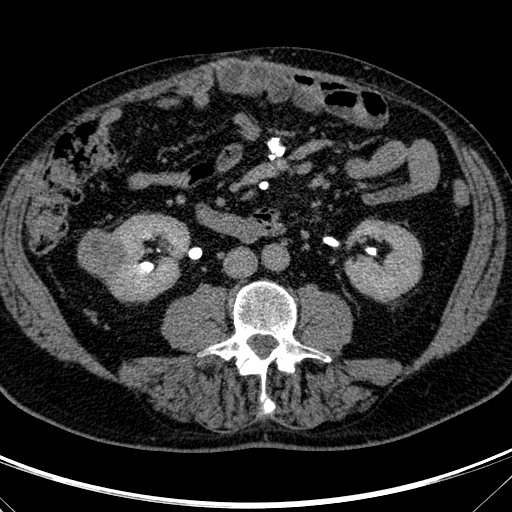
Picture 1: Delayed-phase CT, axial slice, soft-tissue window (W 360, L 60).
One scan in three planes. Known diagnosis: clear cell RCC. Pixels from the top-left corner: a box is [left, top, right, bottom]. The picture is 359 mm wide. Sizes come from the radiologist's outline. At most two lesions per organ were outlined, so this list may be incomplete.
FINDINGS: Tumor in the right kidney: 3.7 × 3.4 cm; box [77, 229, 127, 277].
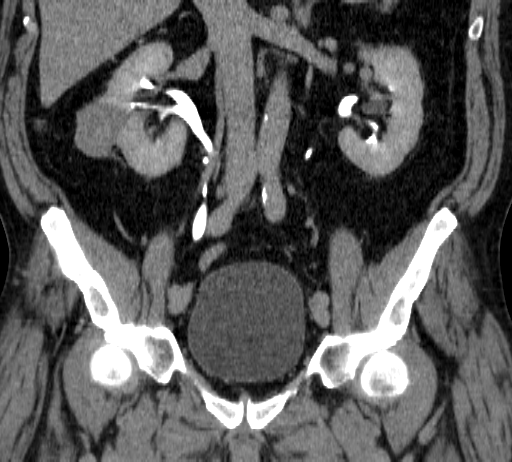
Picture 2: Contrast-enhanced CT (delayed phase), coronal reformat, soft-tissue window.
FINDINGS:
1. Tumor in the right kidney: 4.2 × 3.7 cm; box [75, 103, 127, 156].
2. Lesion in the left adrenal gland: 1.4 × 1.0 cm; box [295, 6, 309, 25].
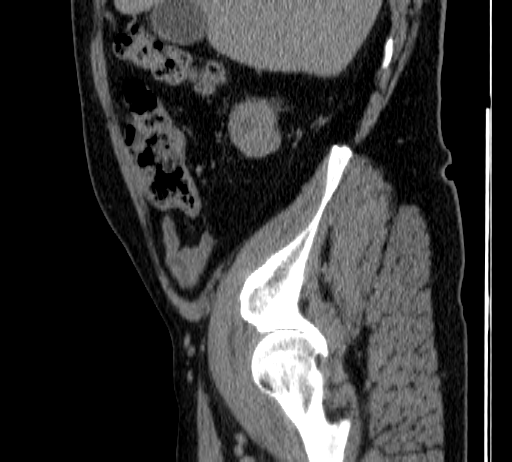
Picture 3: Contrast-enhanced CT (delayed phase), sagittal reformat, soft-tissue window.
FINDINGS: Tumor in the right kidney: 4.2 × 3.5 cm; box [229, 103, 279, 156].
Whole tumor in the right kidney: 3.7 × 3.4 × 3.8 cm (long axis, short axis, height); volume about 26 mL.